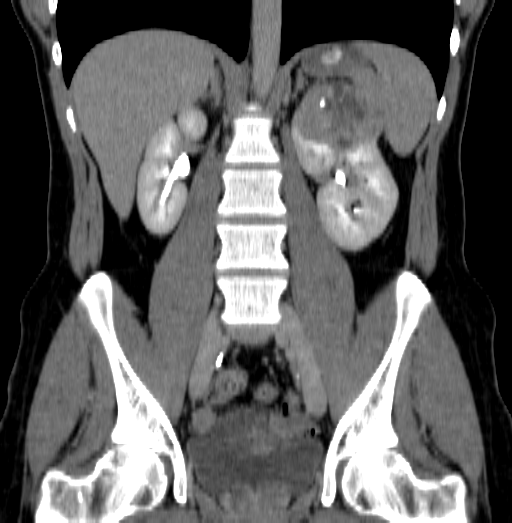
TECHNIQUE: Delayed-phase CT, coronal reformat, soft-tissue window.
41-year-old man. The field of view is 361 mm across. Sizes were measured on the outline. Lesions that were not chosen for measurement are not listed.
FINDINGS: A mass in the left kidney is seen (66 × 50 mm).